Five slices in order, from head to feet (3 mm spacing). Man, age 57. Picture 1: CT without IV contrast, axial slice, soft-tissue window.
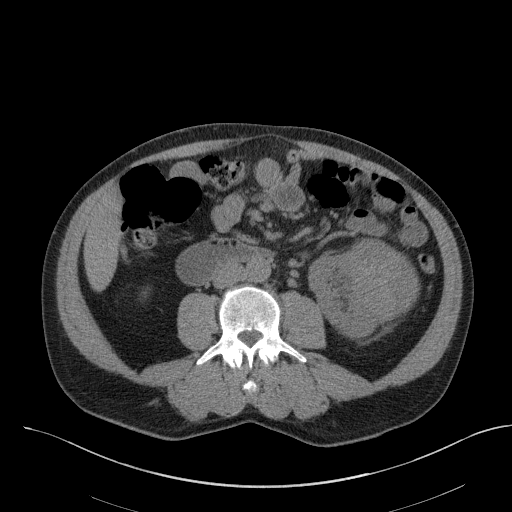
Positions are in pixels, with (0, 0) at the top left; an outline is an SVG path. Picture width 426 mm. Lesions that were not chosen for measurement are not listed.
- Tumor in the left kidney: 7.1 cm in long axis; outline M377 239L406 257L417 274L419 285L415 300L405 312L395 317L383 319L374 316L356 298L348 268V256L352 246L360 240Z
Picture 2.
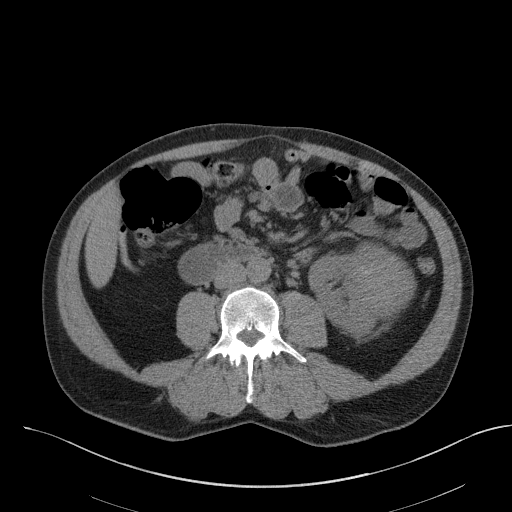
- Tumor in the left kidney: 6.5 cm in long axis; outline M363 243L377 244L398 256L410 268L414 277L415 290L413 297L395 314L387 316L374 314L368 310L360 297L352 258L357 247Z
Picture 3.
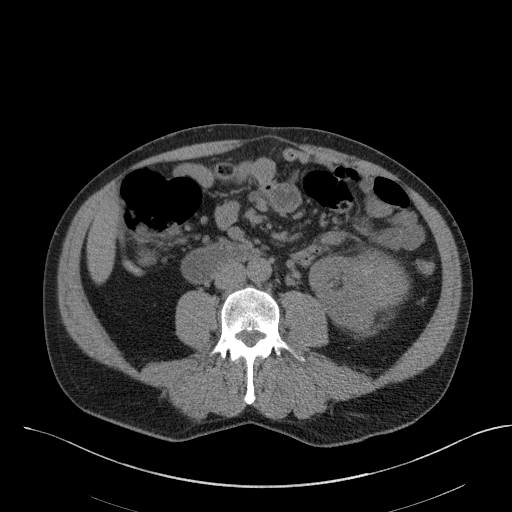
- Outer part of the tumor in the left kidney: 5.3 × 4.0 cm; outline M367 249L381 251L405 269L408 279V290L399 303L383 308L374 307L369 304L358 265L359 256L363 251Z
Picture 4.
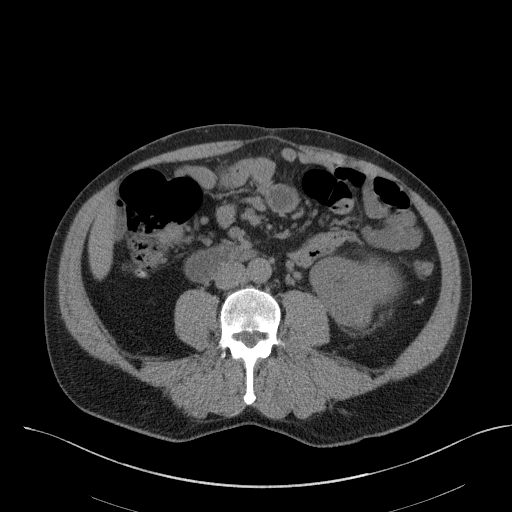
- Edge of the tumor in the left kidney: 4.0 × 2.9 cm; outline M371 257H381L392 264L399 276L401 285L400 290L395 298L389 301H377L369 293L365 266L367 260Z
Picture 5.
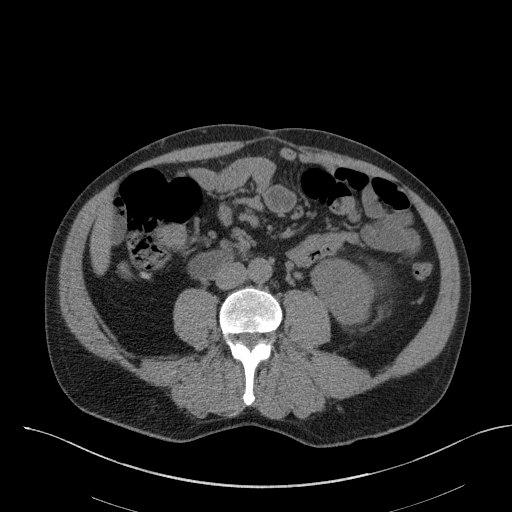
- Edge of the tumor in the left kidney: 2.5 × 1.6 cm; outline M381 263L388 268L391 279L390 288L385 292H379L375 290L372 278L374 266Z
Pathology of the tumor in the left kidney: renal cell carcinoma of the clear cell type.